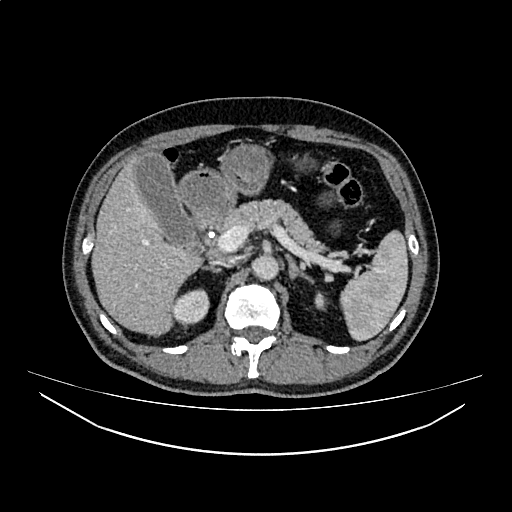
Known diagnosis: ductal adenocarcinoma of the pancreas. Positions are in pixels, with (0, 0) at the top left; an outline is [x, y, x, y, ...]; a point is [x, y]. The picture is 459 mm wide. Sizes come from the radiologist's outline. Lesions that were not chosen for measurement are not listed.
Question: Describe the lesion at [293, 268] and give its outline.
Answer: Left adrenal mass, 2.9 cm in long axis, averaging 60 HU; outline [291, 262, 295, 262, 302, 272, 314, 279, 314, 282, 310, 282, 298, 276, 291, 280, 289, 277, 288, 264].
Axial slice of a contrast-enhanced CT, soft-tissue window (W 350, L 50).